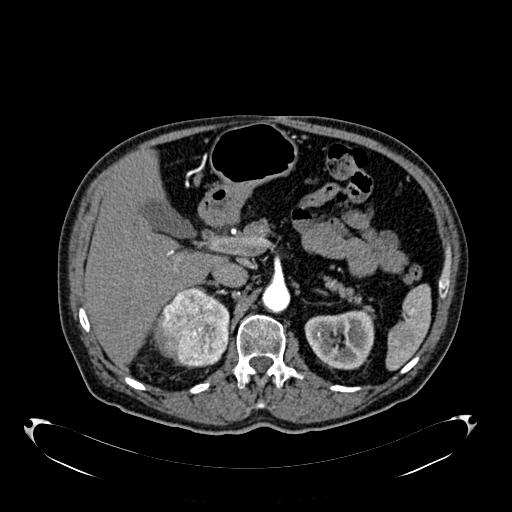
Picture 1: Arterial-phase CT, axial slice, soft-tissue window (W 350, L 50), mean of 3 thin slices. 449 mm wide.
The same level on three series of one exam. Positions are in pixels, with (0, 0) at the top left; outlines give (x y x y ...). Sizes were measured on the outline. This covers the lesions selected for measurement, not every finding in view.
The edge of the mass in the right kidney is seen (3.2 cm in long axis); outline (159 323 168 337 168 358 161 354 156 343 155 328). A tumor in the right kidney is seen (7.0 × 5.9 cm, about 115 HU); outline (191 288 205 292 222 303 228 313 229 322 226 346 219 358 211 364 196 367 184 365 171 354 169 348 171 337 162 324 166 304 177 294).
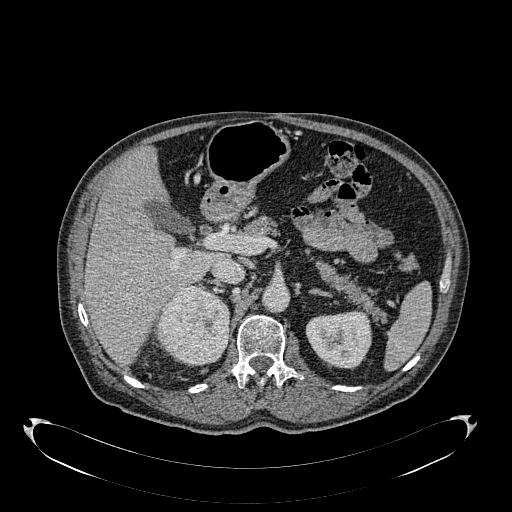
Picture 2: Axial slice of a venous-phase CT, soft-tissue window (W 400, L 40). 449 mm wide.
The picture shows the outer part of the mass in the right kidney, 2.9 × 1.4 cm; outline (162 323 168 324 170 327 175 348 175 352 171 354 160 346 157 338 158 326). The picture shows a tumor in the right kidney, 6.2 × 5.0 cm, about 115 HU; outline (198 294 219 299 227 312 226 345 218 358 206 363 193 363 185 360 176 347 172 330 178 306).
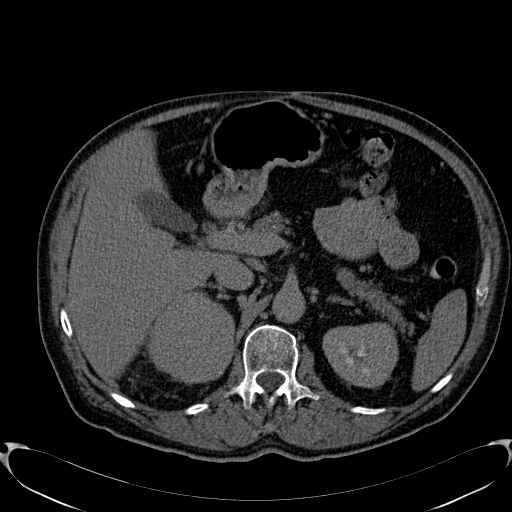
Picture 3: Axial slice of a contrast-enhanced CT (delayed phase), soft-tissue window (W 450, L 110), mean of 3 thin slices. 390 mm wide.
Edge of the mass in the right kidney: 3.0 cm in long axis; outline (157 335 164 337 168 340 176 357 176 365 173 370 167 372 161 371 157 368 151 359 147 347 148 340 152 337). A tumor in the right kidney is seen (7.0 cm in long axis, about 65 HU); outline (186 294 197 294 214 301 227 312 234 328 233 347 228 363 217 378 203 383 191 383 177 378 177 352 157 326 161 311).
The tumor in the right kidney measures 115 HU on picture 1 (arterial phase), 115 HU on picture 2 (venous phase) and 65 HU on picture 3 (delayed phase).
Tissue diagnosis of the tumor in the right kidney: clear cell RCC.